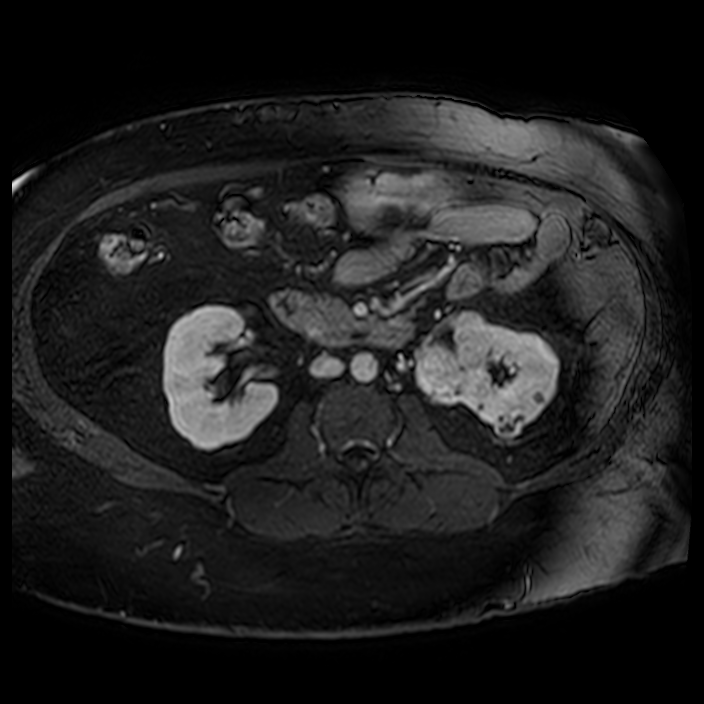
Post-contrast fat-suppressed T1-weighted MRI, axial slice.
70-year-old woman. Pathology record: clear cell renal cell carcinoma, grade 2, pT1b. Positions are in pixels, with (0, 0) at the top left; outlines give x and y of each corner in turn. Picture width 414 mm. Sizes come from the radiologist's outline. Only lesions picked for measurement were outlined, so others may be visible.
- Tumor in the left kidney: 58 mm in long axis; <outline>462 312 476 313 485 322 488 344 471 387 462 396 448 402 439 402 427 397 420 391 415 378 415 356 418 347 441 322</outline>